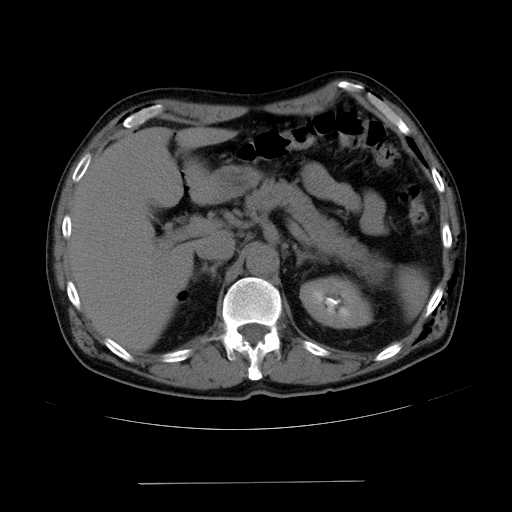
Contrast-enhanced CT, axial slice, soft-tissue window.
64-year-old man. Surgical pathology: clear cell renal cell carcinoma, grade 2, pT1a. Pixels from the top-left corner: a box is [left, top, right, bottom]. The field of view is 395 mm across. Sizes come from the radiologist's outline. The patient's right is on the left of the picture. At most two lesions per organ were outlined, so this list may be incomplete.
The picture shows a left renal mass, 27 × 26 mm; box [357, 253, 390, 286].